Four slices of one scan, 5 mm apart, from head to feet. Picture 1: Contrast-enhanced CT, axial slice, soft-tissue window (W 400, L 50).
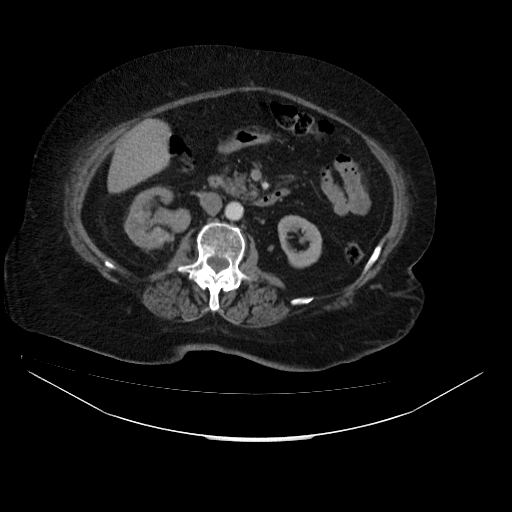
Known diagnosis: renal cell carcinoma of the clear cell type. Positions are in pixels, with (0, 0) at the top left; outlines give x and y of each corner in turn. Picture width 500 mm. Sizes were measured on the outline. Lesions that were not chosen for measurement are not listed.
The outer part of the outlined region in the right kidney is seen (44 mm in long axis); <outline>134 217 141 219 148 231 165 236 166 239 164 245 159 248 150 249 133 243 125 228 127 220</outline>.
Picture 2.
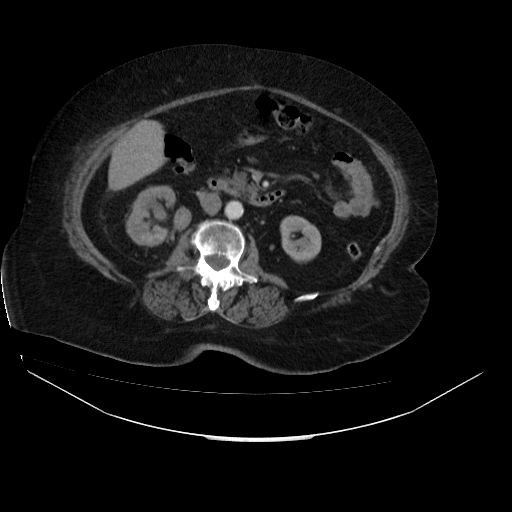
Outer part of the outlined region in the right kidney: 37 × 19 mm; <outline>134 220 140 221 148 230 159 235 160 238 159 242 155 245 143 245 132 239 127 232 126 224 128 221</outline>.
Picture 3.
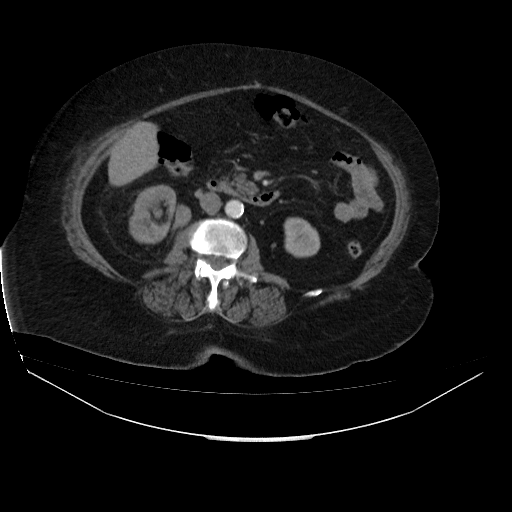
The outer part of the outlined region in the right kidney is seen (29 × 16 mm); <outline>134 222 138 222 150 228 154 236 154 241 146 243 139 241 130 233 129 226</outline>.
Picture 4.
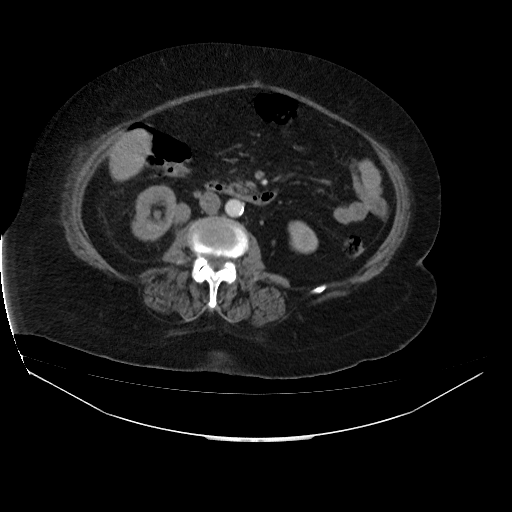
Edge of the outlined region in the right kidney: 25 × 11 mm; <outline>136 222 139 222 144 229 153 233 153 239 145 240 137 237 132 231 132 224</outline>.